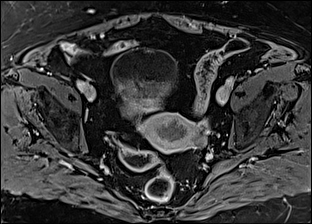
Picture 1: Axial slice of a post-contrast fat-suppressed T1-weighted MRI. 279 mm wide.
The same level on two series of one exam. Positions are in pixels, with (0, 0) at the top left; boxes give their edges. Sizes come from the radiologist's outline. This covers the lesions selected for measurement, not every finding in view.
FINDINGS: Uterus (wall and tumor together): 50 × 38 mm; box (left=141, top=112, right=196, bottom=153).
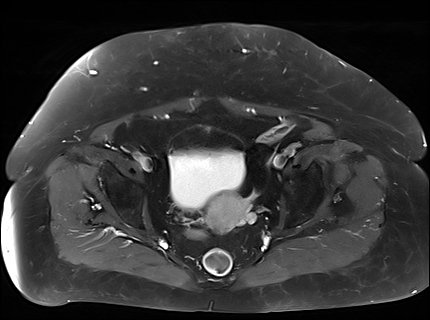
Picture 2: Post-contrast fat-suppressed T1-weighted MRI, axial slice. 403 mm wide.
FINDINGS: The picture shows the uterus (wall and tumor together), 42 × 34 mm; box (left=205, top=191, right=246, bottom=233).
IMPRESSION: Pathology of the tumor in the uterus: endometrial carcinoma, endometrioid type.